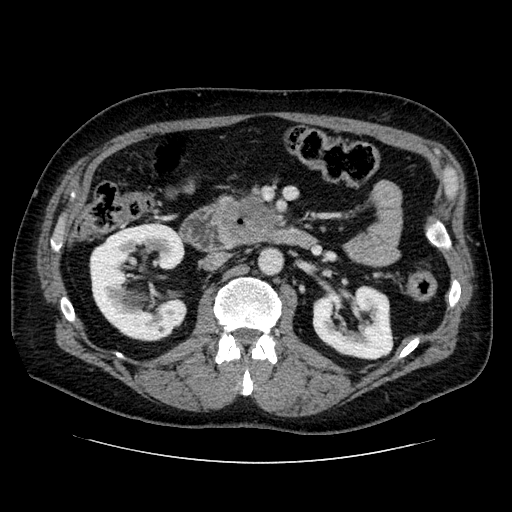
Picture 1: Axial slice of a contrast-enhanced CT (venous phase), soft-tissue window (W 350, L 50).
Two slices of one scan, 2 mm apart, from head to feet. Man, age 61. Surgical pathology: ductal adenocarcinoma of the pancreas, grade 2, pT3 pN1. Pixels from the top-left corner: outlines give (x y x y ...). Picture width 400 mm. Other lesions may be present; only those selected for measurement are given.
Selected for measurement:
- Mass in the head of the pancreas: 45 × 24 mm; outline (250 197 259 197 273 214 270 223 258 227 246 226 241 215 226 225 221 224 217 217 218 208 225 203)
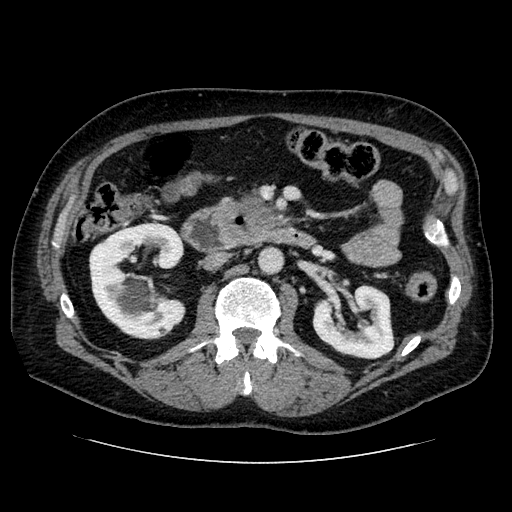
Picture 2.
- Mass in the head of the pancreas: 40 mm in long axis; outline (254 197 262 199 268 206 270 213 267 221 251 225 246 223 242 213 236 215 231 220 222 219 220 216 220 210 228 201 240 202)